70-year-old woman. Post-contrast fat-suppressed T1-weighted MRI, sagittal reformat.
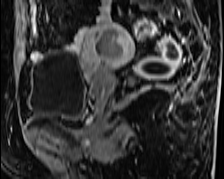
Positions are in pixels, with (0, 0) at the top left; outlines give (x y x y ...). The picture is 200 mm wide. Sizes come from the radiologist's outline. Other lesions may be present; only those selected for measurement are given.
- Uterus with the tumor inside it: 4.7 × 4.6 cm; outline (103 22 117 22 132 38 135 47 132 55 129 56 131 59 124 66 119 67 113 71 101 71 95 65 85 60 86 56 83 47 84 36 92 27 97 27)
The tumor in the uterus proved to be endometrial carcinoma, endometrioid type.